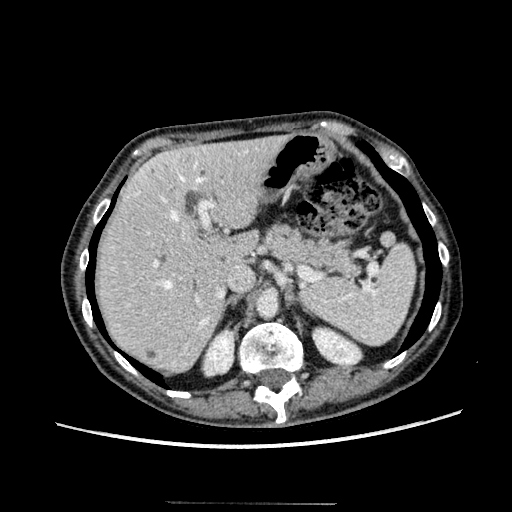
Picture 1: Venous-phase CT, axial slice, soft-tissue window (W 350, L 50).
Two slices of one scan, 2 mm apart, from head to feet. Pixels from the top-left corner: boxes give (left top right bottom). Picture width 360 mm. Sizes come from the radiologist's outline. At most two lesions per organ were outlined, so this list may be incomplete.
[{"finding": "lesion in the liver", "details": "9 × 8 mm", "box": "(145 348 155 358)"}]
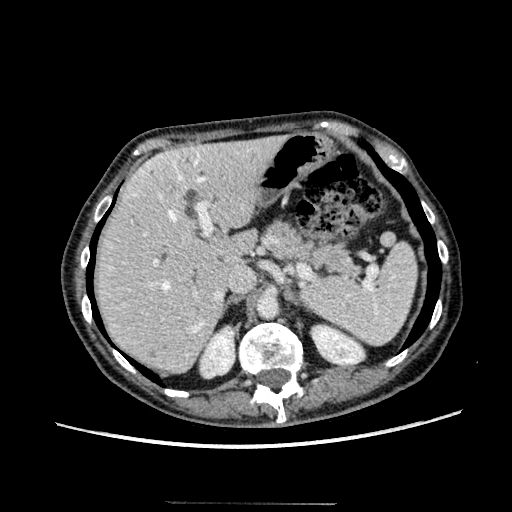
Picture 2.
[{"finding": "lesion in the liver", "details": "7 mm in long axis", "box": "(147 350 156 357)"}]